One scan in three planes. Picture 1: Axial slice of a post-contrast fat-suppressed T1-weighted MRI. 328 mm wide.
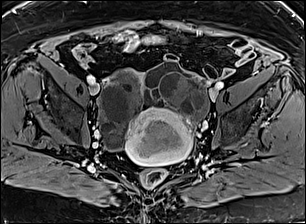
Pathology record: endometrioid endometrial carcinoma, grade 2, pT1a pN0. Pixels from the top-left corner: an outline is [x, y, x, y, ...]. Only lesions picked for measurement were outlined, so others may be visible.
Measured lesions: The picture shows a right ovarian mass, 94 × 46 mm; outline [132, 68, 142, 76, 139, 84, 141, 107, 124, 130, 123, 148, 107, 151, 103, 146, 98, 125, 96, 100, 102, 91, 101, 80, 117, 70]. An endometrial mass is seen (52 × 36 mm); outline [156, 119, 167, 121, 181, 138, 182, 149, 177, 151, 160, 151, 147, 158, 139, 157, 135, 152, 135, 146, 143, 136, 147, 123]. The picture shows a left ovarian lesion, 80 mm in long axis; outline [169, 61, 202, 76, 208, 96, 208, 110, 197, 125, 190, 125, 170, 108, 146, 104, 141, 87, 145, 71].
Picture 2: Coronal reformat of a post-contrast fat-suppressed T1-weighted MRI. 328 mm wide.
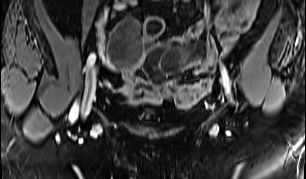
The picture shows a right ovarian mass, 66 × 42 mm; outline [125, 17, 134, 17, 140, 23, 139, 38, 144, 56, 134, 75, 129, 77, 122, 75, 119, 70, 110, 70, 101, 60, 107, 57, 105, 46, 108, 35, 115, 23]. The picture shows a left ovarian lesion, 76 × 44 mm; outline [199, 39, 209, 51, 204, 62, 187, 69, 180, 77, 168, 78, 160, 87, 154, 87, 151, 82, 146, 81, 141, 68, 145, 50, 159, 43, 186, 43].
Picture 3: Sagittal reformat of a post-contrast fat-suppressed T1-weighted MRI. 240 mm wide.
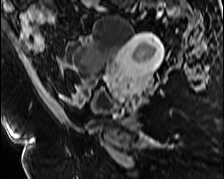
Left ovarian lesion: 86 × 47 mm; outline [101, 17, 122, 17, 134, 31, 113, 56, 114, 66, 107, 67, 96, 77, 80, 77, 63, 66, 67, 41, 89, 42, 93, 40, 95, 21]. Outer part of the endometrial mass: 34 × 27 mm; outline [144, 37, 153, 37, 155, 39, 154, 42, 157, 51, 151, 61, 136, 62, 130, 57, 132, 53, 131, 48, 136, 44, 136, 41].
Whole left ovarian lesion: 82 × 54 mm across and 76 mm from top to bottom; volume about 140 mL.